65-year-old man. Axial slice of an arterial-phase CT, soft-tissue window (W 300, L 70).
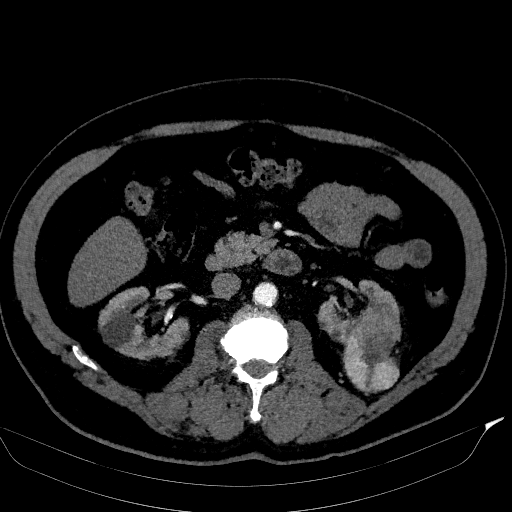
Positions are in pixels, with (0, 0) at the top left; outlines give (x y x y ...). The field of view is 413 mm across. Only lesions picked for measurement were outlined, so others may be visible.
Left renal mass: 74 × 45 mm; outline (374 302 385 302 395 307 399 318 399 336 391 352 391 359 397 366 398 375 388 387 367 392 353 384 344 367 345 348 349 334 362 310).
The left renal mass proved to be clear cell RCC.